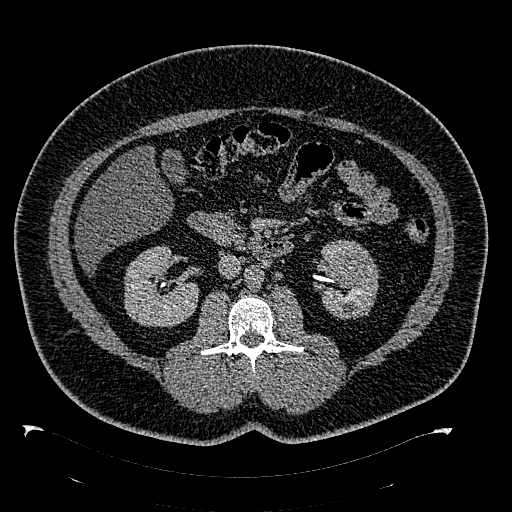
Delayed-phase CT, axial slice, soft-tissue window (W 350, L 50).
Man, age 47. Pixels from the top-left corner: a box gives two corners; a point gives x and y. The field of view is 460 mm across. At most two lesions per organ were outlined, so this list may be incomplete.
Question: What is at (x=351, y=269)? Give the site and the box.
Answer: Mass in the left kidney, 31 mm in long axis, about 50 HU; box x1=333 y1=252 x2=366 y2=284.
Pathology of the mass in the left kidney: clear cell RCC.